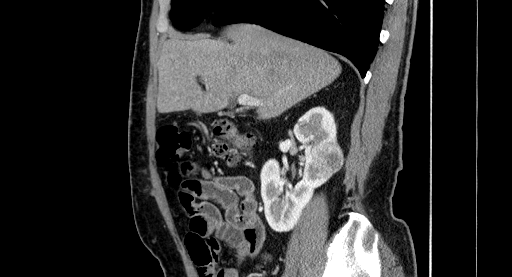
Sagittal reformat of a contrast-enhanced CT, soft-tissue window (W 350, L 50).
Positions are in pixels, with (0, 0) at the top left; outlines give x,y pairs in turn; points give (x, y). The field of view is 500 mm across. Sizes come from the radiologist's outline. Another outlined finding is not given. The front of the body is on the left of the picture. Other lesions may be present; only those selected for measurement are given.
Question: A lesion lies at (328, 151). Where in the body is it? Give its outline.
Answer: Mass in the right kidney, 4.0 cm in long axis, mean 100 HU; outline (325,139,334,139,339,147,343,158,341,166,331,176,328,177,320,177,318,176,317,171,308,161,308,159,310,155,313,152,313,150,315,146).
The mass in the right kidney proved to be clear cell renal cell carcinoma.